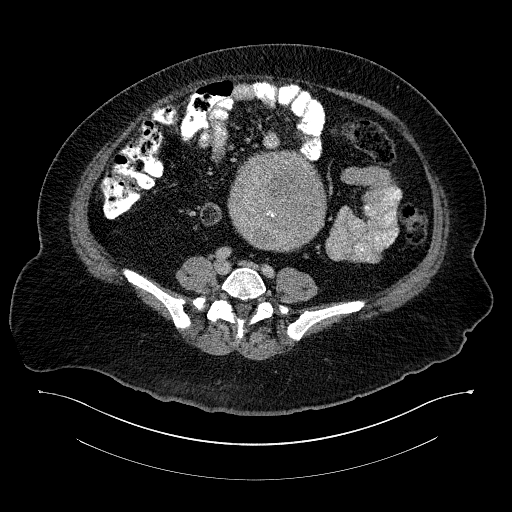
TECHNIQUE: Contrast-enhanced CT, axial slice, soft-tissue window (W 350, L 50).
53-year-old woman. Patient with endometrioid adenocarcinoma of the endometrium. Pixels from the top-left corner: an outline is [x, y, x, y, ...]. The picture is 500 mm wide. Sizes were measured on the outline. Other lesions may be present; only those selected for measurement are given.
FINDINGS: The uterus is seen (99 mm in long axis, about 75 HU); outline [290, 151, 303, 157, 315, 169, 323, 187, 325, 212, 321, 225, 310, 240, 294, 249, 274, 250, 250, 242, 236, 230, 229, 210, 230, 191, 240, 168, 250, 158, 266, 152].